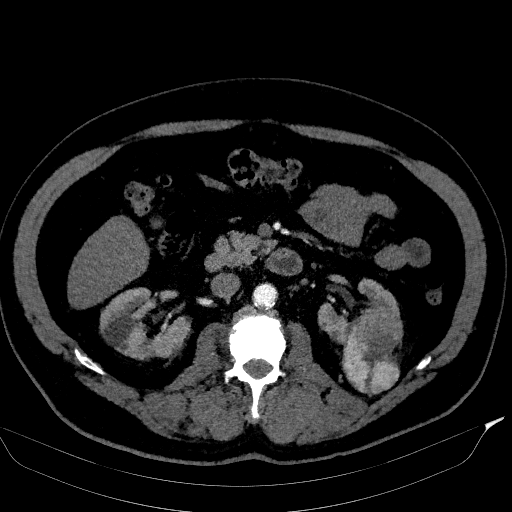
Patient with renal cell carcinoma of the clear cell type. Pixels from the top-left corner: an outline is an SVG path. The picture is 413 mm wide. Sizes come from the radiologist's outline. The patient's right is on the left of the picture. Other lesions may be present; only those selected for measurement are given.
FINDINGS: A tumor in the left kidney is seen (76 × 46 mm, averaging 60 HU); outline M389 302L396 306L401 321L400 340L393 355L398 366V375L386 389L366 393L356 389L347 379L343 368L344 349L362 311L373 303Z.
Arterial-phase CT, axial slice, soft-tissue window (W 300, L 70).